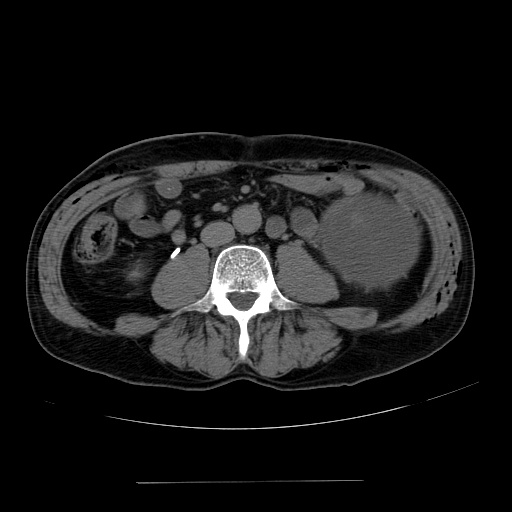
Picture 1: Contrast-enhanced CT, axial slice, soft-tissue window.
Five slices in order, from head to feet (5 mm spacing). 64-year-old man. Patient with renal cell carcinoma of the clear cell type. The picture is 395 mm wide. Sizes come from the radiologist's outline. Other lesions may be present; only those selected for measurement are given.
- Mass in the left kidney: 81 × 72 mm
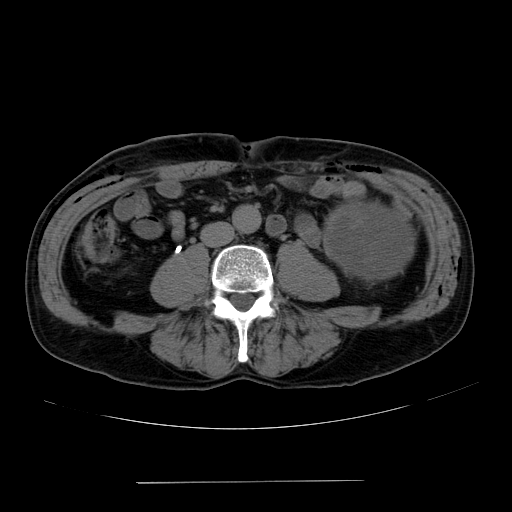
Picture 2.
- Mass in the left kidney: 74 × 62 mm
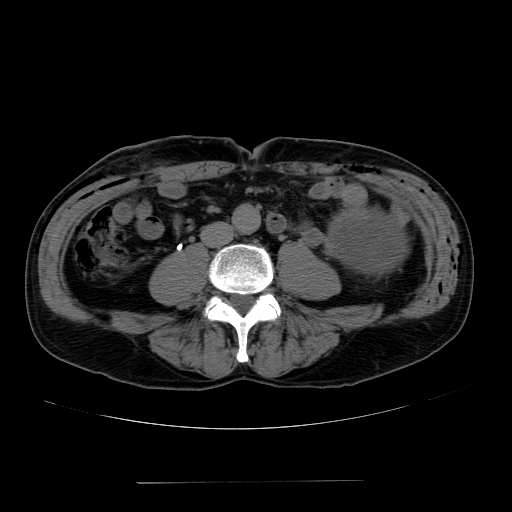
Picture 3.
- Outer part of the mass in the left kidney: 66 × 54 mm
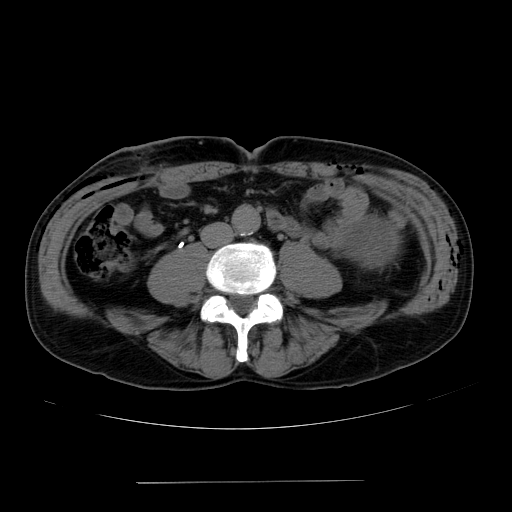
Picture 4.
- Outer part of the mass in the left kidney: 50 × 42 mm
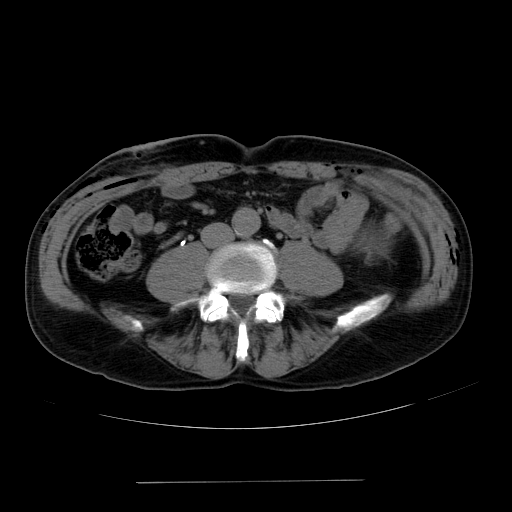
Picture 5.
- Outer part of the mass in the left kidney: 33 × 27 mm